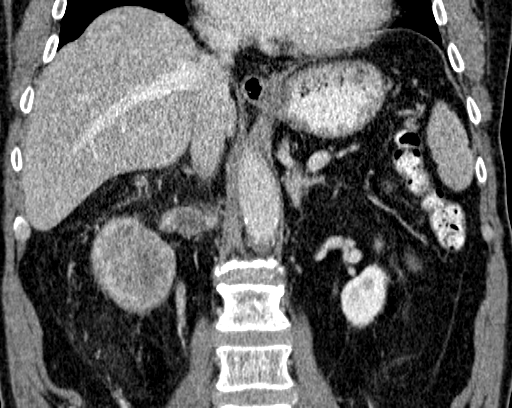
Coronal reformat of a venous-phase CT, soft-tissue window.
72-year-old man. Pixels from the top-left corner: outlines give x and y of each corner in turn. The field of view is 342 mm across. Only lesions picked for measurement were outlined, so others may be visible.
Region outlined for the tumor in the right kidney (part 1 of 2): 6.8 × 5.6 cm; <outline>119 217 135 217 148 225 174 252 175 266 170 287 164 299 149 314 136 314 123 310 107 294 93 272 92 241 105 223</outline>. The region outlined for the tumor in the right kidney (part 2 of 2) is seen (3.0 cm in long axis); <outline>173 205 193 207 201 216 199 220 203 225 199 231 191 236 182 236 176 228 173 231 163 231 158 225 160 223 159 216 163 208</outline>.
Tissue diagnosis of the tumor in the right kidney: clear cell renal cell carcinoma.